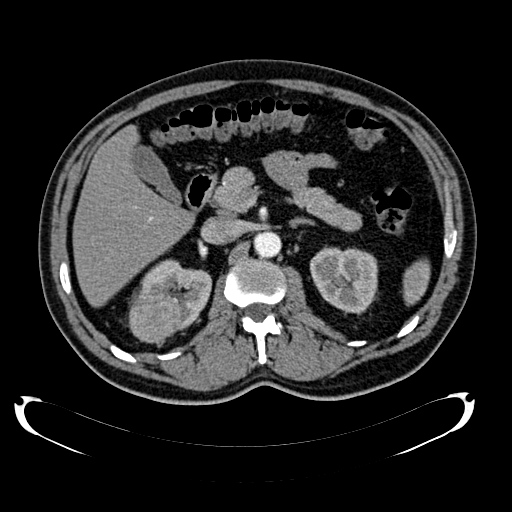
Picture 1: Axial slice of a contrast-enhanced CT (arterial phase), soft-tissue window (W 350, L 50), mean of 3 thin slices. 443 mm wide.
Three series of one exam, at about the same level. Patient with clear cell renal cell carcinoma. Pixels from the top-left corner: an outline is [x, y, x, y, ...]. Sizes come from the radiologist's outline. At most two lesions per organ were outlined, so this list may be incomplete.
FINDINGS: Mass in the right kidney: 46 × 40 mm, averaging 75 HU; outline [145, 294, 166, 294, 176, 300, 179, 308, 179, 317, 176, 324, 168, 334, 157, 339, 150, 340, 137, 337, 131, 328, 129, 318, 133, 302].
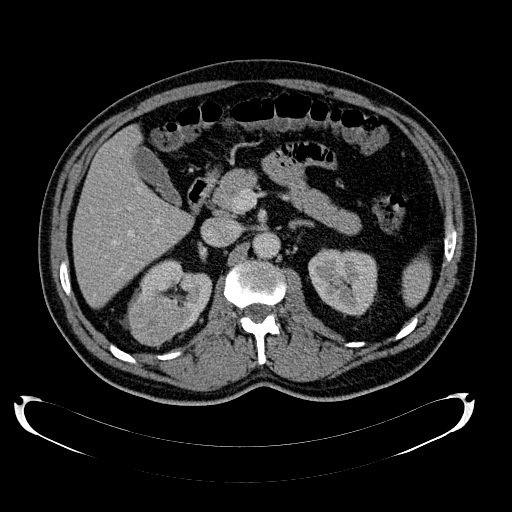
Picture 2: Contrast-enhanced CT (venous phase), axial slice, soft-tissue window (W 360, L 60), mean of 3 thin slices. 443 mm wide.
FINDINGS: The picture shows a mass in the right kidney, 48 × 47 mm, averaging 80 HU; outline [153, 293, 176, 302, 179, 312, 178, 323, 169, 339, 152, 345, 134, 339, 126, 325, 126, 317, 130, 303, 136, 295].
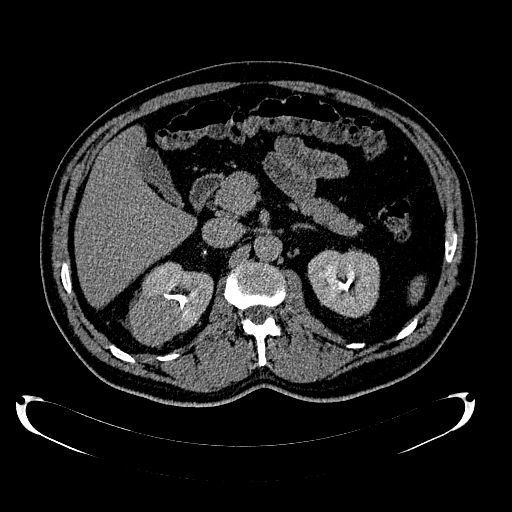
Picture 3: Delayed-phase CT, axial slice, soft-tissue window (W 300, L 70). 444 mm wide.
FINDINGS: A mass in the right kidney is seen (48 × 45 mm, about 65 HU); outline [147, 292, 160, 293, 167, 299, 175, 300, 180, 307, 181, 322, 178, 331, 158, 344, 147, 344, 139, 341, 129, 324, 131, 307, 140, 295].
Mean attenuation of the mass in the right kidney: 75 HU on picture 1 (arterial phase), 80 HU on picture 2 (venous phase) and 65 HU on picture 3 (delayed phase).